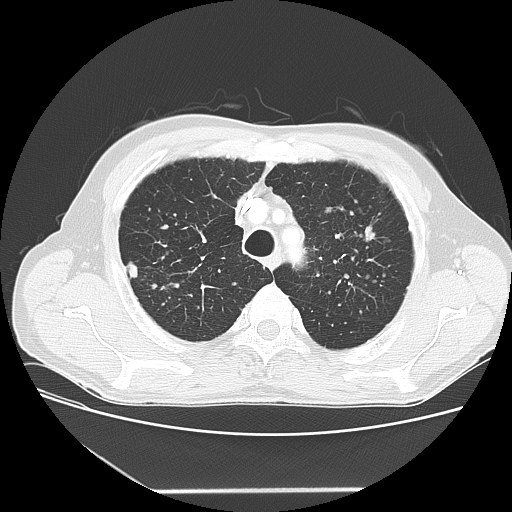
Axial slice of a CT through the chest, lung window.
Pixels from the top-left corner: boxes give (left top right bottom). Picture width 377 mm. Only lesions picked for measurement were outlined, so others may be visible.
A right lung metastasis is seen (1.3 × 0.7 cm); box (128 261 137 277).